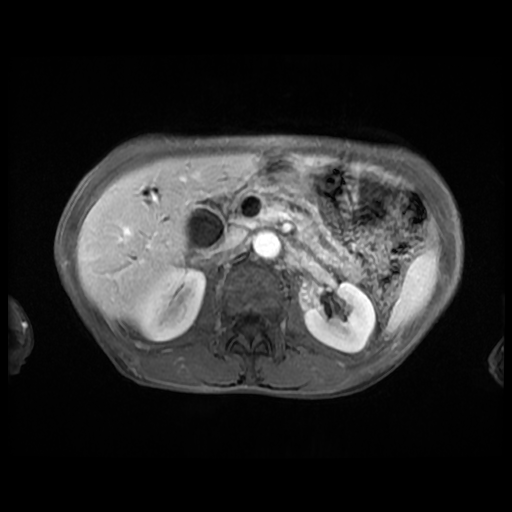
Picture 1: Axial slice of a post-contrast fat-suppressed T1-weighted MRI.
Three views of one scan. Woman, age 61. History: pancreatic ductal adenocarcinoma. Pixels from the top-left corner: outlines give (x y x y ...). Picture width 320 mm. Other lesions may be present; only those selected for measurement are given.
The picture shows the region outlined as the pancreatic duct, 64 × 7 mm; outline (279 195 308 209 319 221 327 240 348 256 349 261 342 263 321 248 305 217 280 203 270 202 269 197).
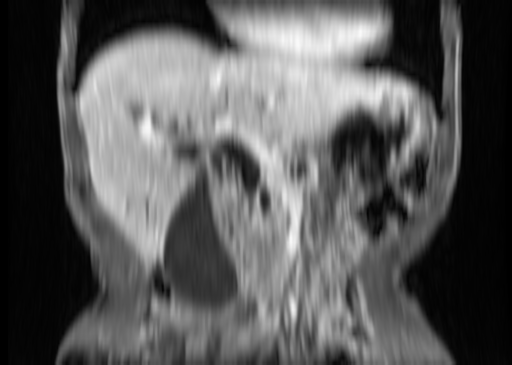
Picture 2: Post-contrast fat-suppressed T1-weighted MRI, coronal reformat.
Region outlined as the pancreatic duct: 24 mm in long axis; outline (309 154 312 155 309 160 308 174 311 180 306 186 298 181 291 186 289 185 289 169 287 165 290 161 289 155).
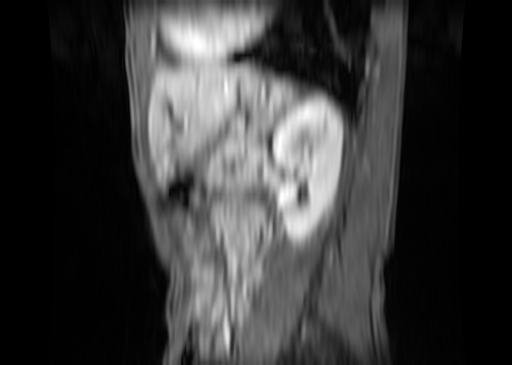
Picture 3: Sagittal reformat of a post-contrast fat-suppressed T1-weighted MRI.
The picture shows the region outlined as the pancreatic duct, 22 × 21 mm; outline (219 154 230 154 235 158 240 158 245 159 245 161 244 166 239 170 242 175 240 181 218 181 218 179 219 174 223 170 220 166 220 160 216 156 216 155).
Over the whole scan the region outlined as the pancreatic duct measures 64 × 7 × 27 mm (long axis, short axis, height), about 5.8 mL.